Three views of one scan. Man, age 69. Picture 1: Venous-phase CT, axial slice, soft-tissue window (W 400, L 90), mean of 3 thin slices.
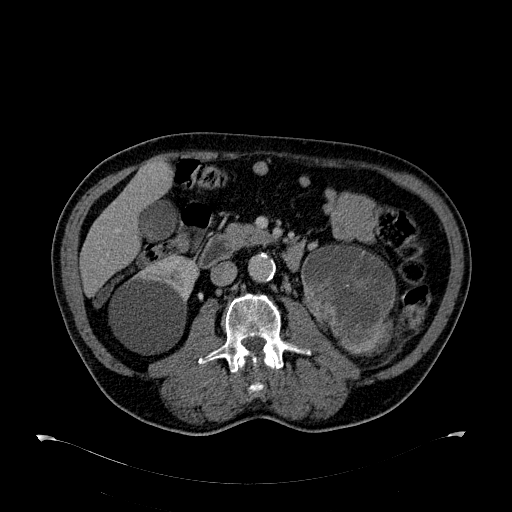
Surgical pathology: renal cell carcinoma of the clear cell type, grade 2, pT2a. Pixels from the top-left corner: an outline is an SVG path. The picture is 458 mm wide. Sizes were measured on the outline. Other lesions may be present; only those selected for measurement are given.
- Mass in the left kidney: 10.8 × 8.0 cm; outline M335 243L356 244L378 256L394 274L398 290L389 313L392 335L380 352L364 355L348 353L309 309L305 298L302 270L303 262L313 251Z
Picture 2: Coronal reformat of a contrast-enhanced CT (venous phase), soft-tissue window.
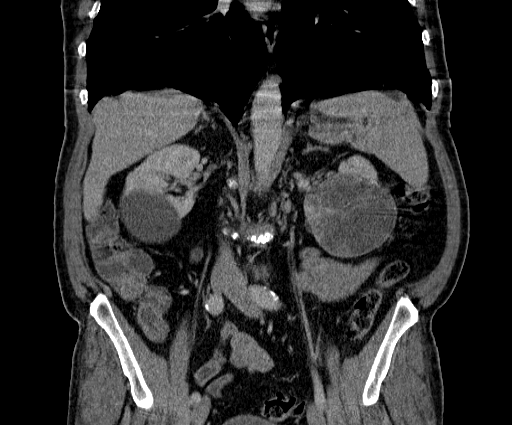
- Mass in the left kidney: 8.7 cm in long axis; outline M337 173H356L374 179L384 187L398 205L395 222L387 241L360 256H335L324 251L305 226L307 223L302 198L322 180Z
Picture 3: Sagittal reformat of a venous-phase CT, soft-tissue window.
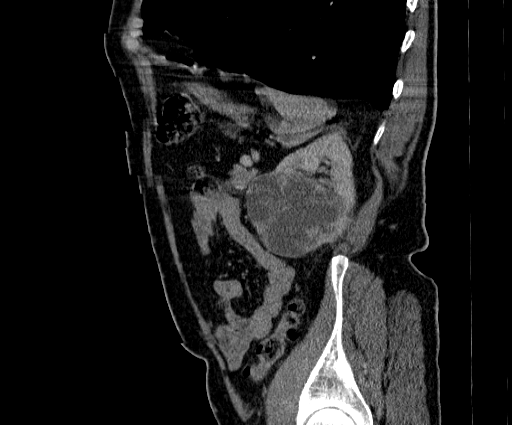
- Mass in the left kidney: 10.0 × 7.5 cm; outline M264 173H290L311 179L352 198L355 205L351 223L331 241L302 256H280L268 251L261 242L244 202L251 183Z
In three dimensions the mass in the left kidney is 11.3 × 8.0 cm across and 7.5 cm from top to bottom, with a volume near 300 mL.